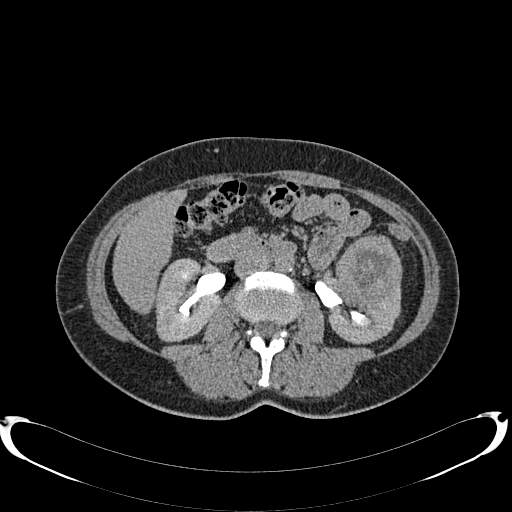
Picture 1: Axial slice of a contrast-enhanced CT (delayed phase), soft-tissue window (W 400, L 40).
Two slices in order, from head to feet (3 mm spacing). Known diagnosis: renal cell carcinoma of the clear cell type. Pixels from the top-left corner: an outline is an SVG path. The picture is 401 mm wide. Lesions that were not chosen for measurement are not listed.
FINDINGS: Left renal mass: 57 mm in long axis, about 55 HU; outline M373 236L390 244L401 265L399 282L376 304L364 307L355 304L345 291L341 280L340 260L353 242Z.
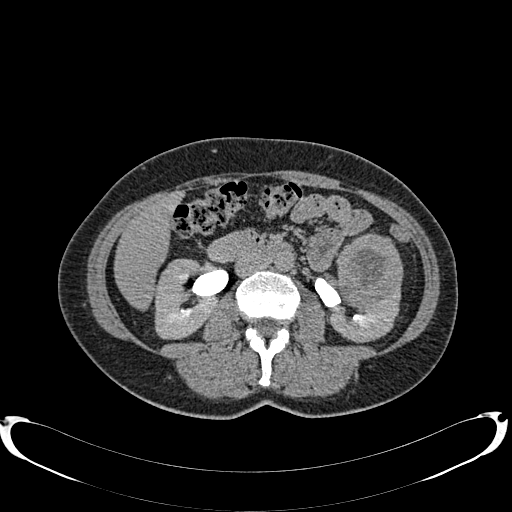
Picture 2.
FINDINGS: The picture shows a left renal mass, 60 × 52 mm, mean 50 HU; outline M364 234H375L391 243L403 265L401 282L385 300L365 309L353 305L343 292L338 263L352 240Z.